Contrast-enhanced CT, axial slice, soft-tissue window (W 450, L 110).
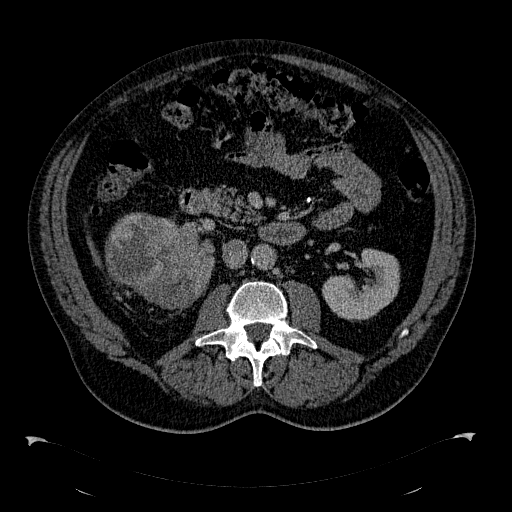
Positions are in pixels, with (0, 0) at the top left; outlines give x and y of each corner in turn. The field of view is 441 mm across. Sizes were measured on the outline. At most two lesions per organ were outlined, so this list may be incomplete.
Tumor in the right kidney: 9.6 × 7.2 cm, about 60 HU; <outline>131 213 145 213 185 228 200 240 210 240 214 248 210 256 210 272 198 299 178 308 163 307 117 280 109 270 105 256 105 244 114 224</outline>.
Tissue diagnosis of the tumor in the right kidney: clear cell RCC.